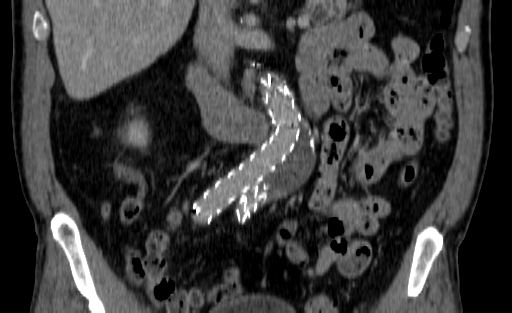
CT, coronal reformat, soft-tissue window (W 450, L 110).
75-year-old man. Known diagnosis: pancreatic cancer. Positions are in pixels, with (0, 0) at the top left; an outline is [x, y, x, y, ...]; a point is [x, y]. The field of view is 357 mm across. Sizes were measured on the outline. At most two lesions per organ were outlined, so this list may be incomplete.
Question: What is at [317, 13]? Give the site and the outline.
Answer: Part of the outlined region in the pancreas at the edge of the picture; outline [350, 0, 351, 4, 347, 10, 340, 12, 340, 16, 324, 25, 316, 24, 317, 20, 308, 10, 306, 1].